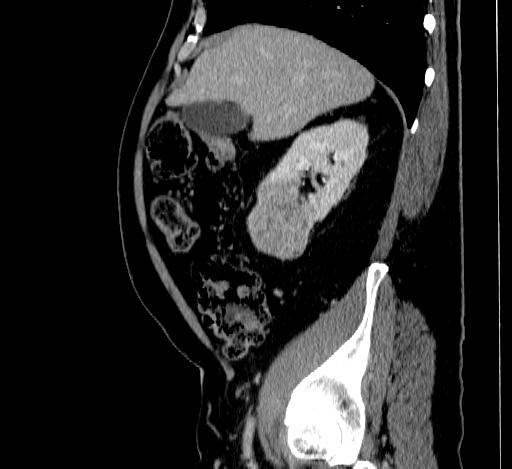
Sagittal reformat of a delayed-phase CT, soft-tissue window (W 300, L 70).
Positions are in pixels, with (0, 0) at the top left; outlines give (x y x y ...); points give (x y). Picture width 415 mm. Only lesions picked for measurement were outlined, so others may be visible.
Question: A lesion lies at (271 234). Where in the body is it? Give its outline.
Answer: Tumor in the right kidney, 69 × 58 mm; outline (268 178 286 178 295 186 300 196 313 202 314 224 301 255 282 260 261 251 248 233 246 223 257 201 257 190 260 182).
Tissue diagnosis of the tumor in the right kidney: renal cell carcinoma of the clear cell type.